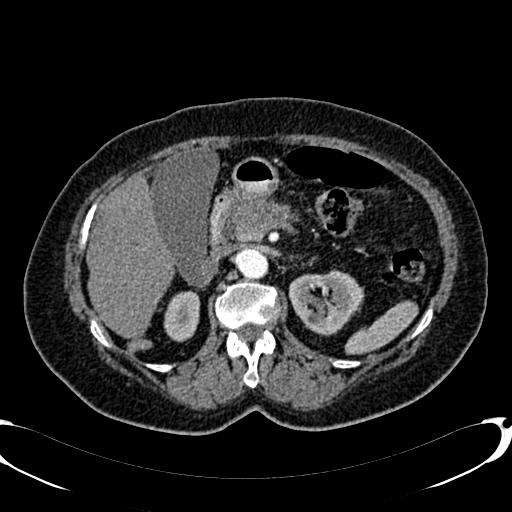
Axial slice of a contrast-enhanced CT, soft-tissue window (W 350, L 50).
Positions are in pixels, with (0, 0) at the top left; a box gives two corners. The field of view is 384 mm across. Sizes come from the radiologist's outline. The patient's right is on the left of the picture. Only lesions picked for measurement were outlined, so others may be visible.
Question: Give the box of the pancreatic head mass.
Answer: Box x1=228 y1=199 x2=269 y2=231, 32 × 23 mm, about 50 HU.
Pathology of the pancreatic head mass: ductal adenocarcinoma of the pancreas.